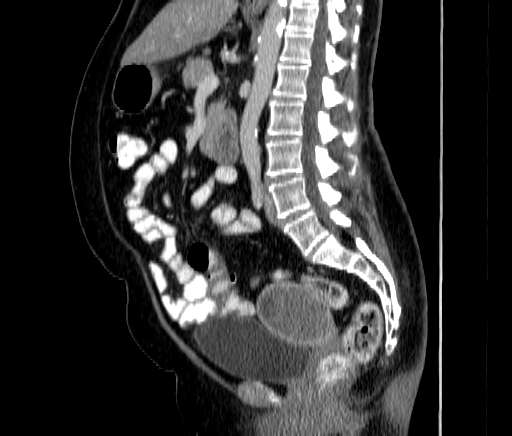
Sagittal reformat of a contrast-enhanced CT, soft-tissue window (W 400, L 90).
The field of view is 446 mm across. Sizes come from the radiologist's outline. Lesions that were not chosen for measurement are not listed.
- Uterus with the tumor inside it: 8.1 × 5.0 cm, mean 65 HU
Tissue diagnosis of the tumor in the uterus: endometrioid adenocarcinoma of the endometrium.